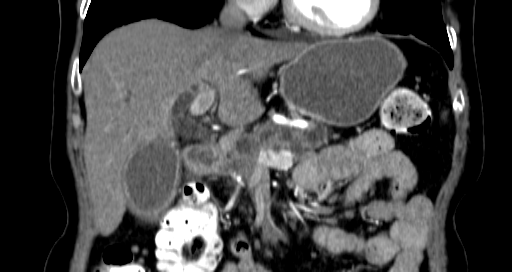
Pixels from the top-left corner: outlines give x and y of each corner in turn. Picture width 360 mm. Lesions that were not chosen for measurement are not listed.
The picture shows a pancreatic head mass, 28 mm in long axis, averaging 50 HU; <outline>229 151 242 151 243 153 254 153 257 155 253 162 254 170 249 173 245 174 247 178 235 175 234 173 224 173 221 171 221 167 224 162 230 159</outline>.
Tissue diagnosis of the pancreatic head mass: pancreatic ductal adenocarcinoma.
Coronal reformat of a contrast-enhanced CT (arterial phase), soft-tissue window (W 300, L 70).